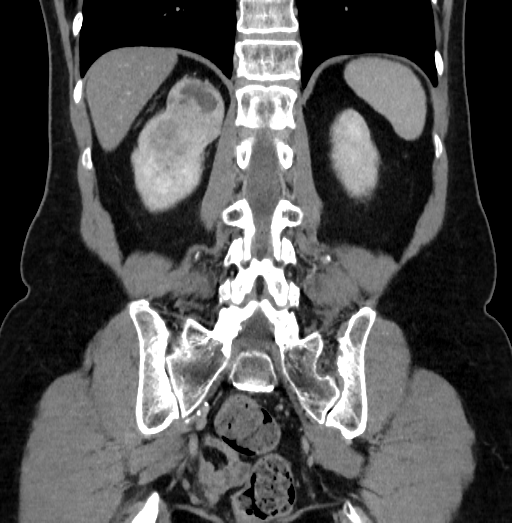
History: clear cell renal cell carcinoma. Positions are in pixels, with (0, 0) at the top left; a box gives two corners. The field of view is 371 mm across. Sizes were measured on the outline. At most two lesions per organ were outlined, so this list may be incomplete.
[{"finding": "tumor in the right kidney", "details": "52 × 42 mm", "box": "x1=165 y1=78 x2=223 y2=145"}]
Coronal reformat of a contrast-enhanced CT (venous phase), soft-tissue window (W 350, L 50).